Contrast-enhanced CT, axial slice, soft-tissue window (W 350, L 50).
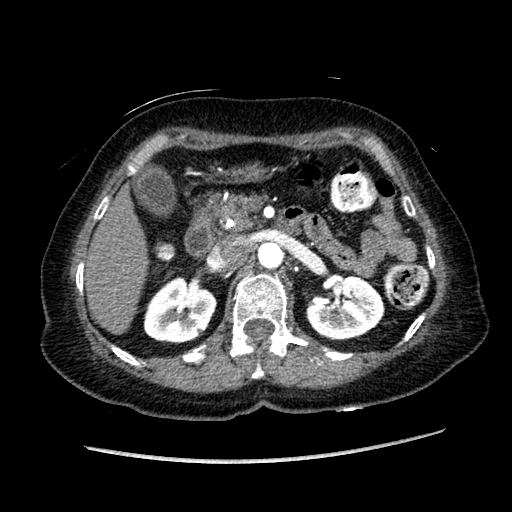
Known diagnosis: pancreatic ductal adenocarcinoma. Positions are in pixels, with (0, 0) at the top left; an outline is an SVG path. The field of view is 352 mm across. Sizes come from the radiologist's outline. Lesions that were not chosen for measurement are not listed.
The picture shows a tumor in the head of the pancreas, 24 × 21 mm, about 60 HU; outline M234 196H244L248 201L247 212L250 217L251 223L250 226L247 228H241L237 224L228 218L224 217L221 214V207L231 197Z.